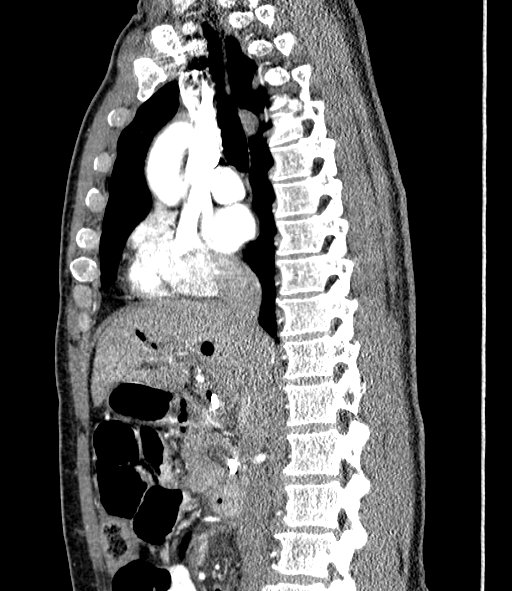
Sagittal reformat of a contrast-enhanced CT, soft-tissue window.
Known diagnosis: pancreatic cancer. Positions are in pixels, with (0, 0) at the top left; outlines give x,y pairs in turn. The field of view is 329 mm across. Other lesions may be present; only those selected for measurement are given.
Selected for measurement: Pancreatic mass: 4.7 × 3.2 cm; outline (192,445,247,445,248,449,240,453,245,460,241,469,216,487,196,492,186,483,190,469,180,456,181,449).